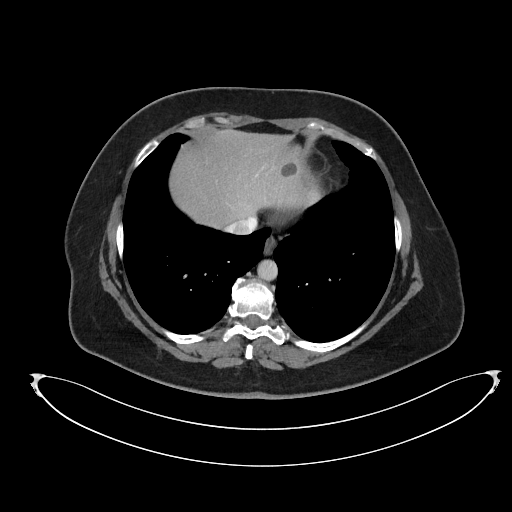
Picture 1: Contrast-enhanced CT (venous phase), axial slice, soft-tissue window (W 400, L 50), mean of 3 thin slices.
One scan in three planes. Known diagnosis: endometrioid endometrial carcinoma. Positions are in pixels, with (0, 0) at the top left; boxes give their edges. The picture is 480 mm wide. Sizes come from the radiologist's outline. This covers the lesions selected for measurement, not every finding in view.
Lesion in the liver: 1.7 × 1.3 cm; box (left=281, top=163, right=297, bottom=176).
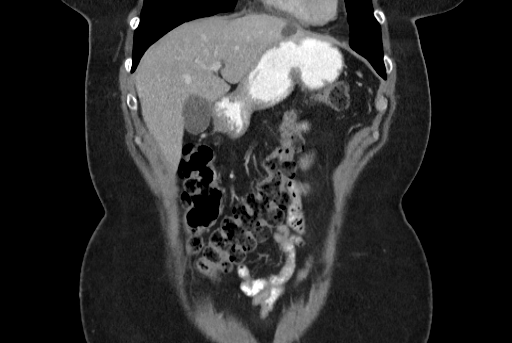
Picture 2: Coronal reformat of a venous-phase CT, soft-tissue window.
A lesion in the liver is seen (1.7 × 1.4 cm); box (left=281, top=22, right=297, bottom=37).
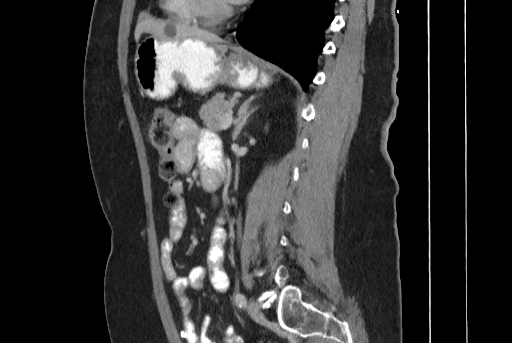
Picture 3: Contrast-enhanced CT (venous phase), sagittal reformat, soft-tissue window (W 400, L 50).
Lesion in the liver: 1.6 × 1.2 cm; box (left=163, top=22, right=176, bottom=37).
Over the whole scan the lesion in the liver measures 1.7 × 1.3 cm across and 1.5 cm from top to bottom, about 1.7 mL.